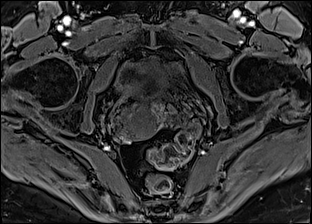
Picture 1: Oblique axial slice of a post-contrast fat-suppressed T1-weighted MRI.
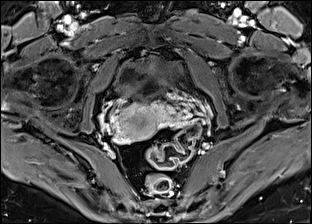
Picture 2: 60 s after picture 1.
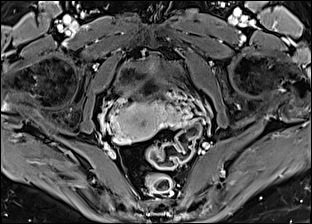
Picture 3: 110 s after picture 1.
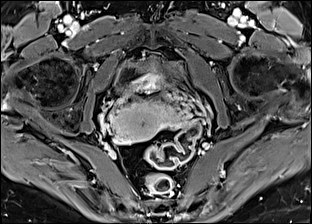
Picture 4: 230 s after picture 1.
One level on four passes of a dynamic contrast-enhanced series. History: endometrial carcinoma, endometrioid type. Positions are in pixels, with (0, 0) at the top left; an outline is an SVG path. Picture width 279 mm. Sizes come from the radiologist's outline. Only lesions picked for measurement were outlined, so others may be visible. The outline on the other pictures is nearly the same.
[{"finding": "tumor-bearing uterus", "details": "3.9 × 3.2 cm", "outline": "M141 103L149 105L158 111L161 121L158 130L151 137L140 140H132L123 135L119 123L120 115L124 109Z"}]
Signal of the tumor-bearing uterus, relative to picture 1: 2.3× on picture 2, 2.4× on picture 3 and 2.5× on picture 4.